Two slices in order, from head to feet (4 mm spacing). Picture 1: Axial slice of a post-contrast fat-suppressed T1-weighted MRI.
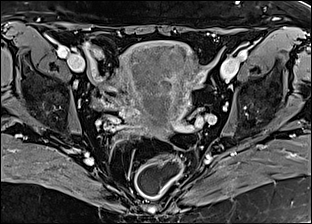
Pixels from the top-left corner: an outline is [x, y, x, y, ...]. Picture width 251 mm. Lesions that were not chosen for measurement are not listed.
Uterus (wall and tumor together): 74 mm in long axis; outline [147, 42, 180, 42, 191, 50, 192, 58, 170, 126, 166, 130, 159, 131, 149, 127, 135, 99, 122, 63, 125, 52, 132, 46].
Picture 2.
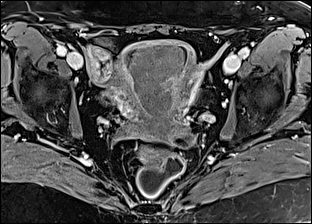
Uterus (wall and tumor together): 78 × 59 mm; outline [147, 40, 182, 40, 193, 48, 195, 63, 180, 94, 170, 129, 161, 133, 153, 132, 121, 78, 117, 59, 124, 47].
Tissue diagnosis of the tumor in the uterus: endometrial carcinoma, endometrioid type.